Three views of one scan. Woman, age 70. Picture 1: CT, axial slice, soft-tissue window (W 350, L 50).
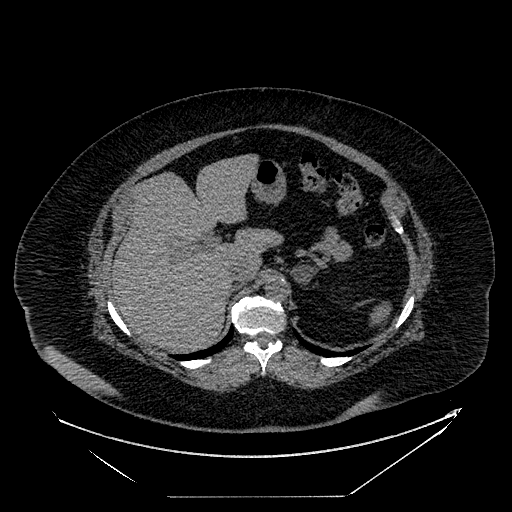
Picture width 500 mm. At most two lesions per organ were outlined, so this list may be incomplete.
- Lesion in the left adrenal gland: 22 mm in long axis
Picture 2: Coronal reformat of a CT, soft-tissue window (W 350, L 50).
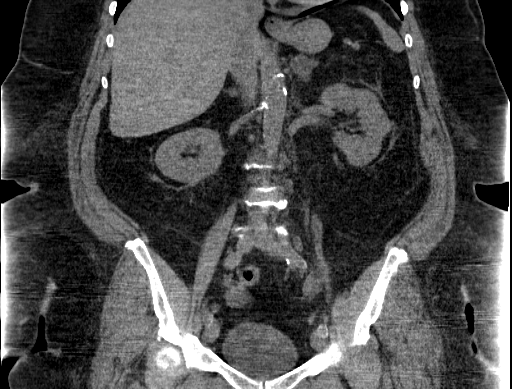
- Lesion in the left adrenal gland: 24 × 22 mm
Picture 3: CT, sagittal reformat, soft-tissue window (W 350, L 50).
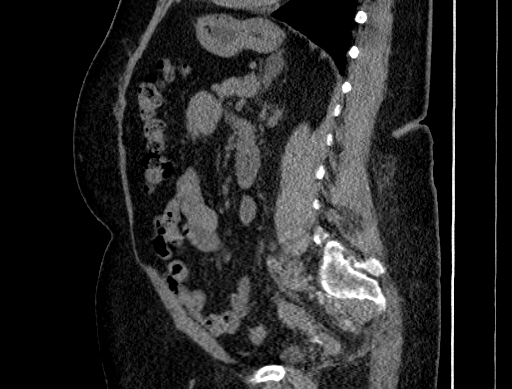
- Lesion in the left adrenal gland: 29 mm in long axis
Whole lesion in the left adrenal gland: 22 × 20 mm across and 26 mm from top to bottom; volume about 5.2 mL.